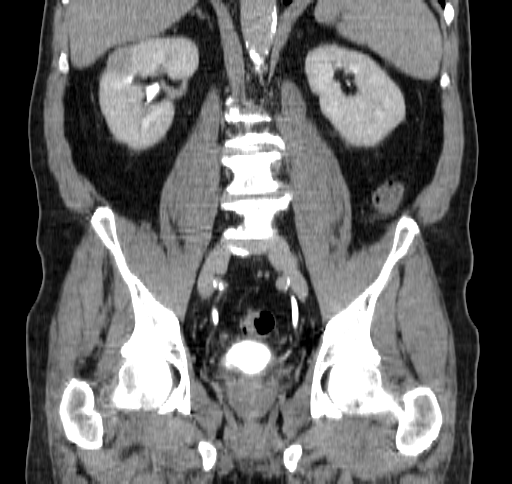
Coronal reformat of a contrast-enhanced CT (delayed phase), soft-tissue window.
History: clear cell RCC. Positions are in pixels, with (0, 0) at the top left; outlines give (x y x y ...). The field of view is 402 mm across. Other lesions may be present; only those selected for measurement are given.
- Mass in the right kidney: 25 mm in long axis; outline (125 45 131 48 134 55 128 75 116 75 107 66 108 57 117 48)